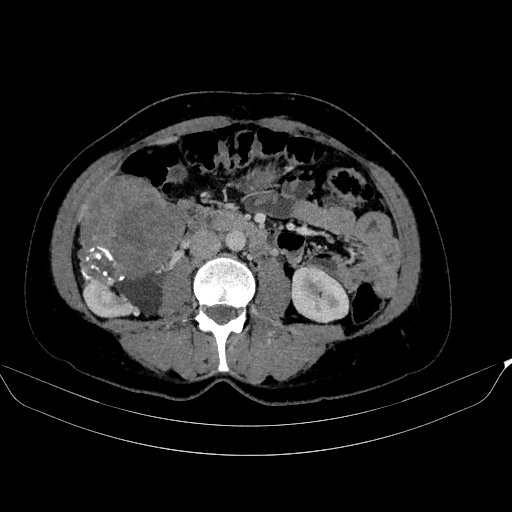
Picture 1: Contrast-enhanced CT (venous phase), axial slice, soft-tissue window (W 300, L 70).
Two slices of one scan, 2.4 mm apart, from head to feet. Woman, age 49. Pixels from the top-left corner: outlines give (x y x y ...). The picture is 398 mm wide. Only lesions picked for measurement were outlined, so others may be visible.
- Lesion in the right kidney: 3.9 × 2.7 cm; outline (91 247 104 248 119 265 123 280 120 282 106 284 87 278 79 269 80 256 84 250)
- Mass in the right kidney: 8.2 × 8.0 cm; outline (117 176 135 176 149 182 166 201 179 208 183 217 182 235 170 256 152 271 137 277 127 276 106 248 84 244 80 236 82 215 90 194 98 185)
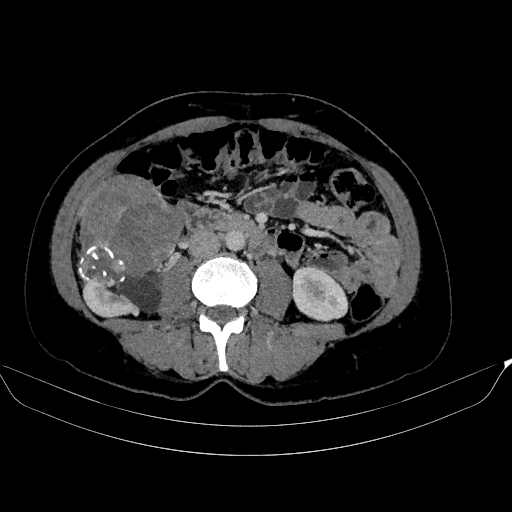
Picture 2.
- Lesion in the right kidney: 3.9 × 3.0 cm; outline (94 245 108 248 124 265 124 279 118 284 109 286 82 278 78 273 78 264 84 251)
- Mass in the right kidney: 8.0 × 7.8 cm; outline (120 175 137 176 146 180 176 208 181 218 180 234 169 253 151 269 140 273 128 271 123 261 106 245 84 243 80 235 84 207 90 195 101 183)
The mass in the right kidney proved to be renal cell carcinoma of the clear cell type.